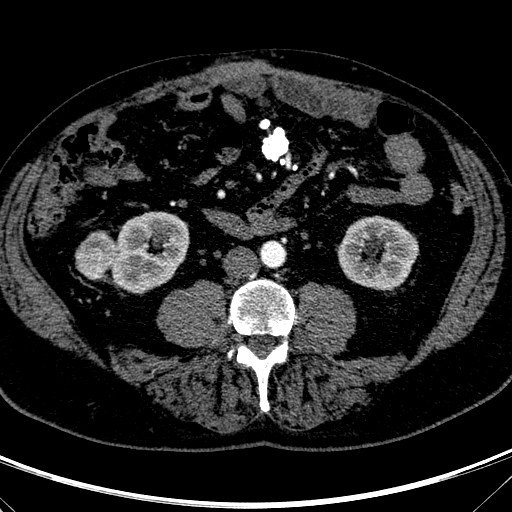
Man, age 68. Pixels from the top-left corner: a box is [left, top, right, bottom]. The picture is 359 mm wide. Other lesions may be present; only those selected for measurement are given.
[{"finding": "right renal mass", "details": "34 × 28 mm, about 100 HU", "box": "[75, 232, 117, 279]"}]
The right renal mass proved to be renal cell carcinoma of the clear cell type.
Axial slice of a contrast-enhanced CT (arterial phase), soft-tissue window (W 300, L 70).